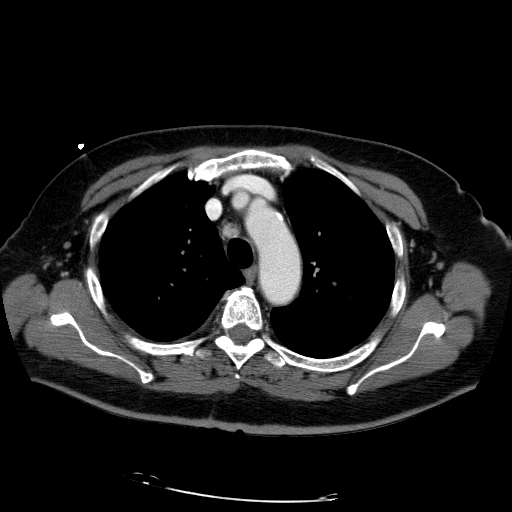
Picture 1: Contrast-enhanced CT, axial slice through the chest, soft-tissue window (W 400, L 90), mean of 3 thin slices.
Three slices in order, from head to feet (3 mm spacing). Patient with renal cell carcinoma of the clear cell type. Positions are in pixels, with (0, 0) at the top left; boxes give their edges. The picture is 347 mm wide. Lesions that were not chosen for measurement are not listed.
Selected for measurement:
- Outer part of the mediastinal lymph node: 1.0 cm in short axis; box (left=222, top=223, right=239, bottom=236)
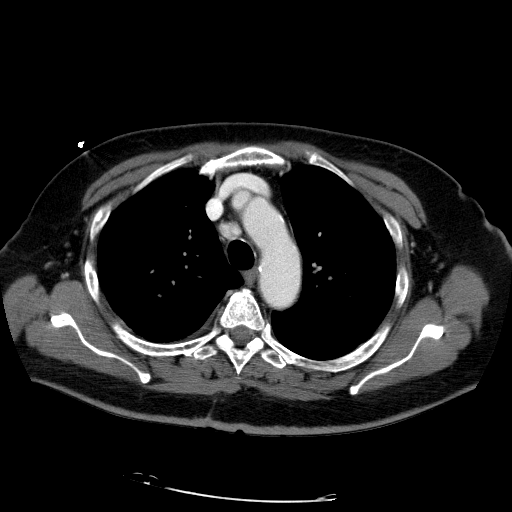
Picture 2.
- Mediastinal lymph node: 1.6 × 1.3 cm, mean 170 HU; box (left=219, top=221, right=241, bottom=238)
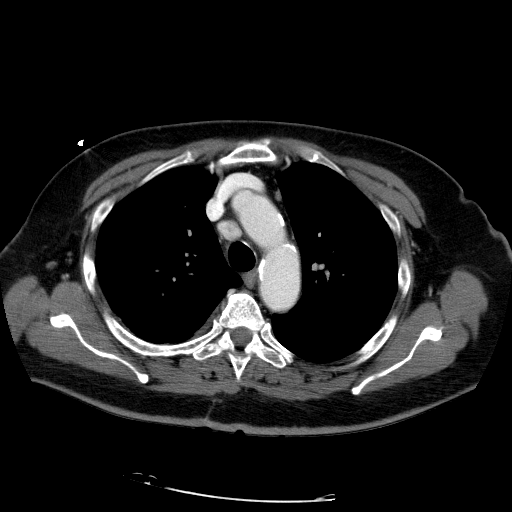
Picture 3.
- Mediastinal lymph node: 1.4 cm in short axis, averaging 170 HU; box (left=217, top=220, right=242, bottom=239)